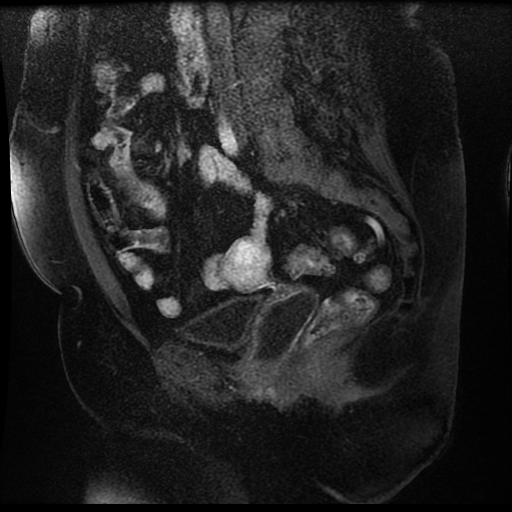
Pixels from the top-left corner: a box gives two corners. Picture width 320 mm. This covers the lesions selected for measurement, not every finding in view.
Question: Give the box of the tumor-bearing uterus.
Answer: Box x1=219 y1=237 x2=272 y2=291, 36 × 32 mm.
The tumor in the uterus proved to be endometrial carcinoma, endometrioid type.
Post-contrast fat-suppressed T1-weighted MRI, sagittal slice.